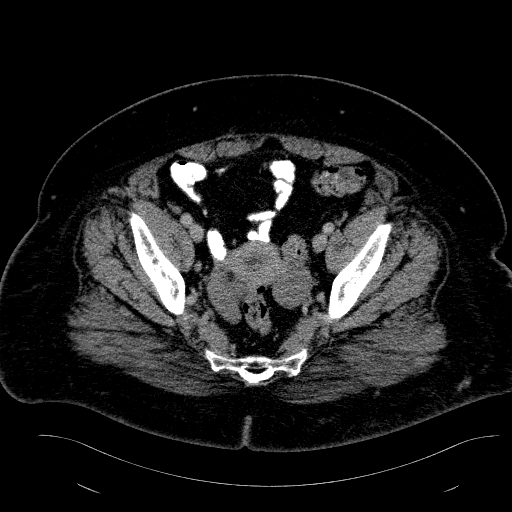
Picture 1: CT, axial slice, soft-tissue window (W 300, L 70).
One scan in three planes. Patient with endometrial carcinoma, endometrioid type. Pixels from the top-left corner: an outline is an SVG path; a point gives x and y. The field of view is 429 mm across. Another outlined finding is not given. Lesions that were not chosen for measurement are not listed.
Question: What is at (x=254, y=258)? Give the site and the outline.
Answer: Region outlined for the tumor in the uterus, 26 × 20 mm, averaging 45 HU; outline M255 249L264 251L269 258V265L265 270L254 273L247 272L241 267L240 260L244 252Z.
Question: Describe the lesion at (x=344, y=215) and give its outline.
Answer: Left pelvic lymph node, 15 × 7 mm, about 30 HU; outline M345 210L347 212V216L340 225H337L334 223V219L340 217Z.
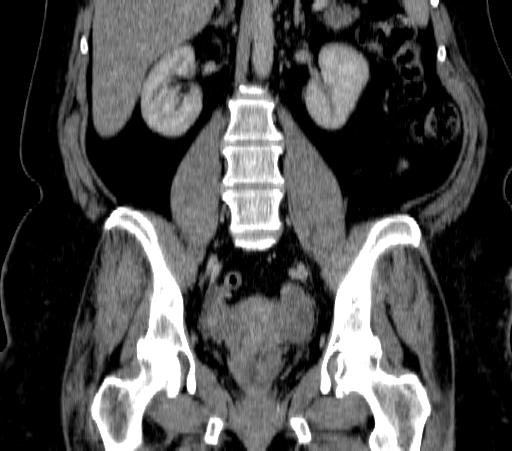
Picture 2: Coronal reformat of a CT, soft-tissue window (W 300, L 70).
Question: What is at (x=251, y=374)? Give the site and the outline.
Answer: Region outlined for the tumor in the uterus, 63 × 22 mm, averaging 45 HU; outline M259 315L266 323L269 334L267 359L260 366L265 374L262 385L257 389H252L239 374L251 354L259 349L257 337L260 327L251 320Z.
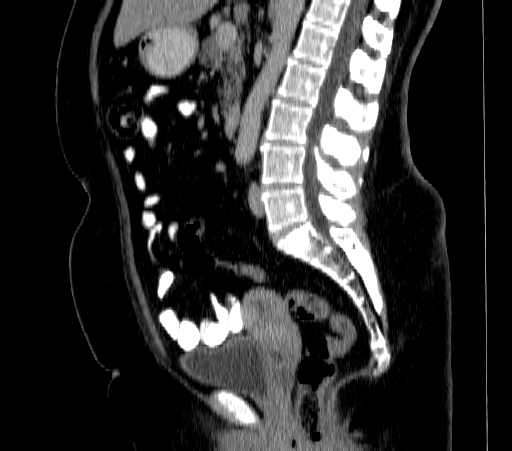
Picture 3: CT, sagittal reformat, soft-tissue window (W 300, L 70).
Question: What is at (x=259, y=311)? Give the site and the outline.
Answer: Region outlined for the tumor in the uterus, 88 × 21 mm, mean 50 HU; outline M255 290L271 301L273 310L283 320L276 330L279 337L277 349L284 355L285 367L291 373L287 389H280L276 385L273 374L275 366L268 356L269 336L256 324L249 306Z.
Whole region outlined for the tumor in the uterus: 28 × 20 mm across and 84 mm from top to bottom; volume about 19 mL.